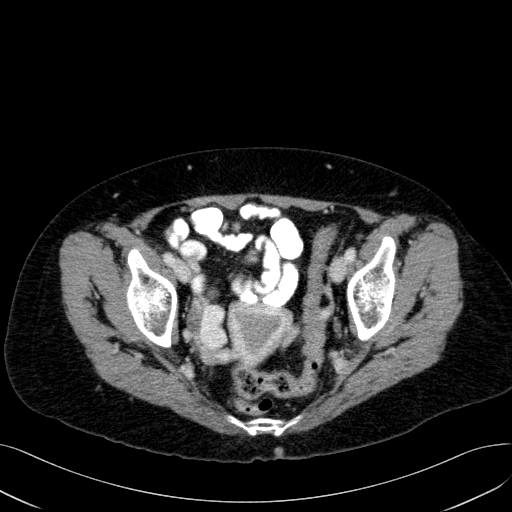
Picture 1: CT, axial slice, soft-tissue window (W 350, L 50).
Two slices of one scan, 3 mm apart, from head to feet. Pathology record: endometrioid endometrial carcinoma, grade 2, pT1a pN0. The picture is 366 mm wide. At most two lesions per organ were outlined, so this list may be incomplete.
The outlined region in the uterus is seen (53 × 44 mm).
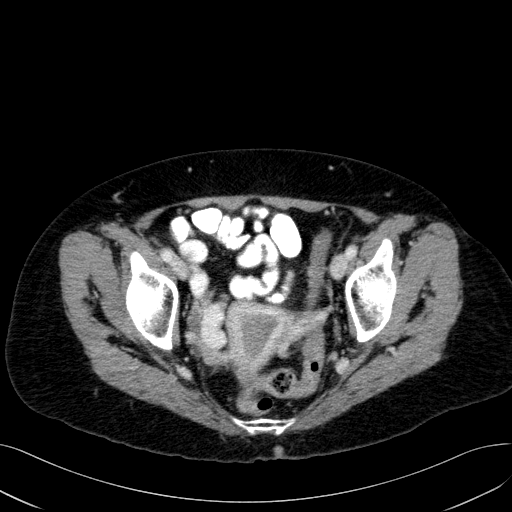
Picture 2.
Outlined region in the uterus: 53 × 44 mm.